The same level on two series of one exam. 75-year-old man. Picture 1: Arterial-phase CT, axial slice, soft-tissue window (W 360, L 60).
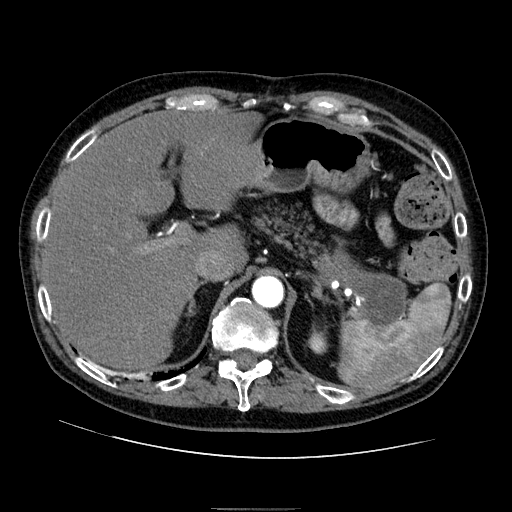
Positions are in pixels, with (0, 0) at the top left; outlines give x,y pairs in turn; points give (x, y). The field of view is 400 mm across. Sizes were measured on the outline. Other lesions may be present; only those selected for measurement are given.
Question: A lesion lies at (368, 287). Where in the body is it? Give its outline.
Answer: Mass in the pancreas, 8.1 cm in long axis, averaging 25 HU; outline (342,251,365,270,400,279,405,284,407,294,406,308,401,317,382,325,366,321,362,315,362,299,350,288,344,288,337,281,323,280,317,274,314,264,318,256).
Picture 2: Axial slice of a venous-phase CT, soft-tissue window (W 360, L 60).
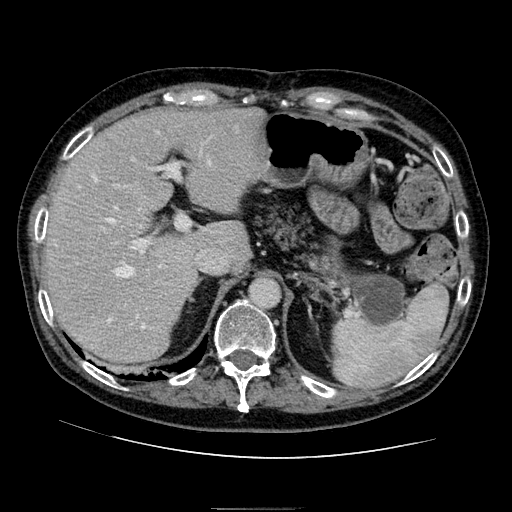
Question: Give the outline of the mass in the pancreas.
Answer: Outline (331,252,338,254,354,273,379,273,400,281,403,289,403,309,400,318,384,327,369,323,361,313,353,290,325,278,319,273,318,261,321,254), 7.9 × 4.0 cm, mean 25 HU.
The mass in the pancreas measures 25 HU on picture 1 (arterial phase) and 25 HU on picture 2 (venous phase).